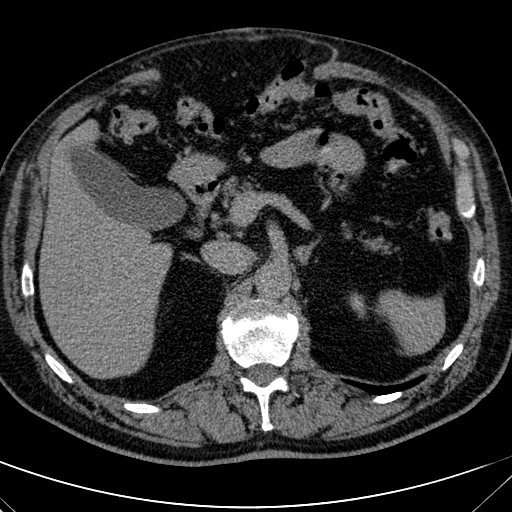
Picture 1: Delayed-phase CT, axial slice, soft-tissue window (W 360, L 60).
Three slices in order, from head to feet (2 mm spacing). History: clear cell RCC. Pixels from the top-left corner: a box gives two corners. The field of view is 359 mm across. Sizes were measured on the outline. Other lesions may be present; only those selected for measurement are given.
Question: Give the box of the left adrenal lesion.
Answer: Box x1=295 y1=245 x2=310 y2=263, 13 × 11 mm.
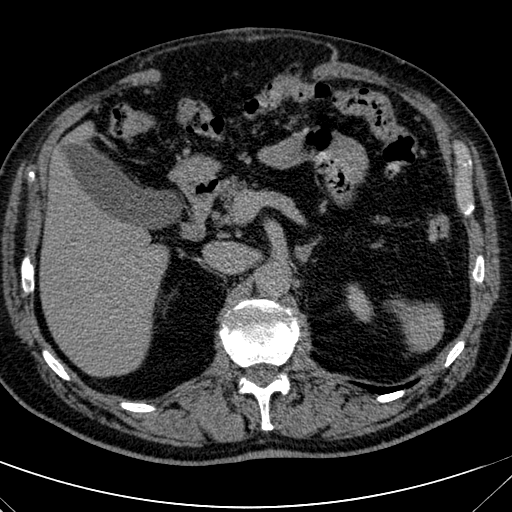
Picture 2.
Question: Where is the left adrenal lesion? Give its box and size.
Answer: Box x1=296 y1=246 x2=309 y2=261, 12 × 10 mm.
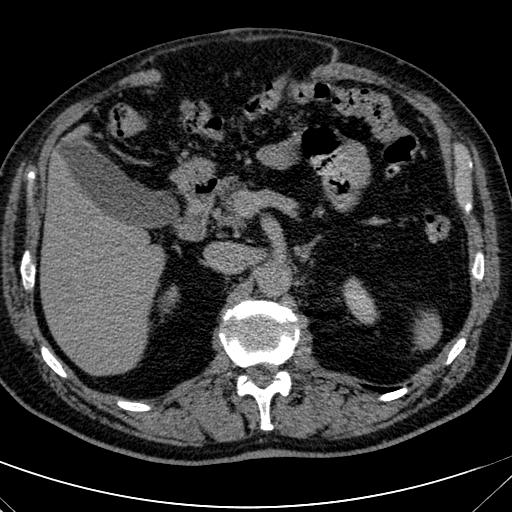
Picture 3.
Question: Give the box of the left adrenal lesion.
Answer: Box x1=297 y1=246 x2=309 y2=259, 10 × 9 mm.